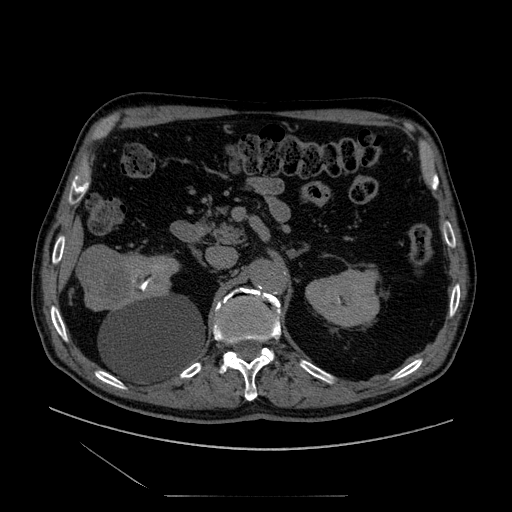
Picture 1: Delayed-phase CT, axial slice, soft-tissue window (W 450, L 110).
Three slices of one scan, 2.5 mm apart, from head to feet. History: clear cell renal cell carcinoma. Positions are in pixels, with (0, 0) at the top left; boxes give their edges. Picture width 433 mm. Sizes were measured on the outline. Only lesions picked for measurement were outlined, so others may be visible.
- Right renal mass: 56 × 48 mm, about 55 HU; box (left=76, top=245, right=131, bottom=310)
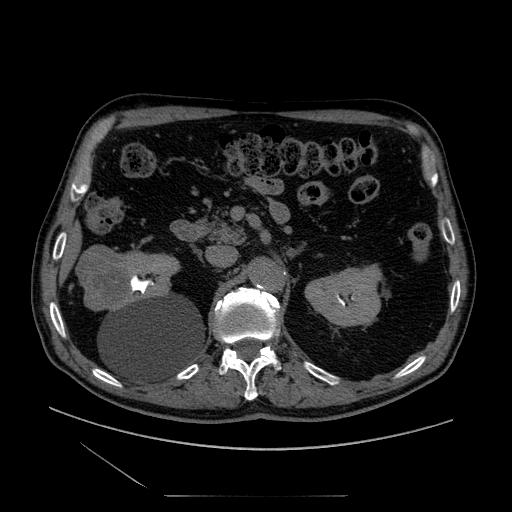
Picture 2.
- Right renal mass: 56 × 45 mm, about 50 HU; box (left=75, top=244, right=130, bottom=310)
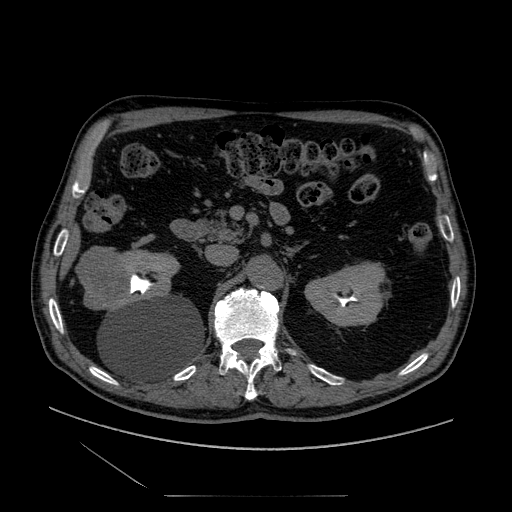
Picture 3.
- Right renal mass: 54 mm in long axis, mean 55 HU; box (left=76, top=246, right=130, bottom=309)